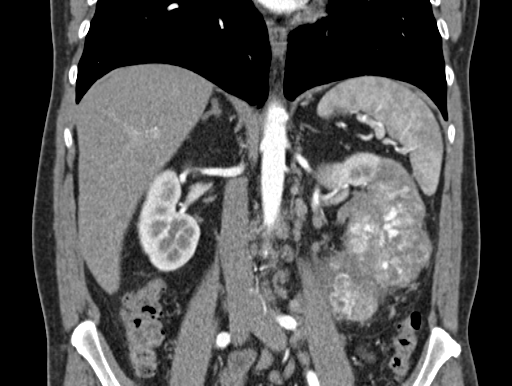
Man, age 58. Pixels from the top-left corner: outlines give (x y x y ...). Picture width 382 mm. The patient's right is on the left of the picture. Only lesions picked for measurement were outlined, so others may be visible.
- Outlined region in the left kidney: 127 × 66 mm, about 85 HU; outline (383 157 390 158 403 166 406 172 413 180 419 199 424 205 427 234 432 245 430 254 426 257 424 266 412 282 386 295 380 301 384 306 380 310 375 311 376 315 374 317 360 322 343 321 337 318 335 311 329 310 328 298 325 296 325 288 335 276 328 264 329 260 332 259 331 252 348 251 345 247 348 245 345 243 344 234 349 224 348 222 351 219 353 209 346 205 350 204 353 196 367 187 364 184 370 177 377 162)
The tumor in the left kidney proved to be renal cell carcinoma of the clear cell type.
Contrast-enhanced CT (arterial phase), coronal reformat, soft-tissue window (W 400, L 40).